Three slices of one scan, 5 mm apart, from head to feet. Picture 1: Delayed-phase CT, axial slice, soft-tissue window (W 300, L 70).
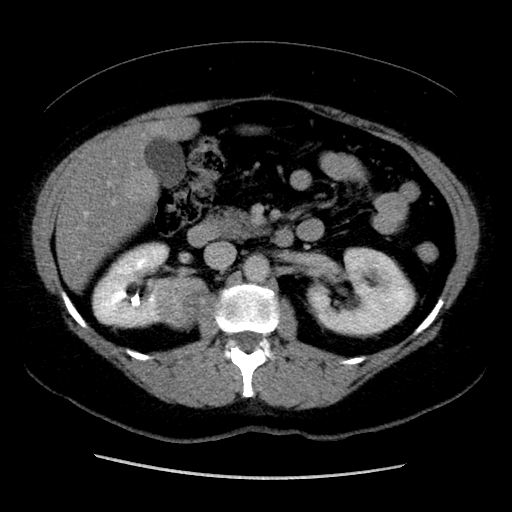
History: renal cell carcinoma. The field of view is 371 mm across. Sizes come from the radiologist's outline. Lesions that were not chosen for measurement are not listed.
Lesions selected for measurement:
- Lesion in the liver: 2.6 cm in long axis
- Right renal mass: 4.3 cm in long axis
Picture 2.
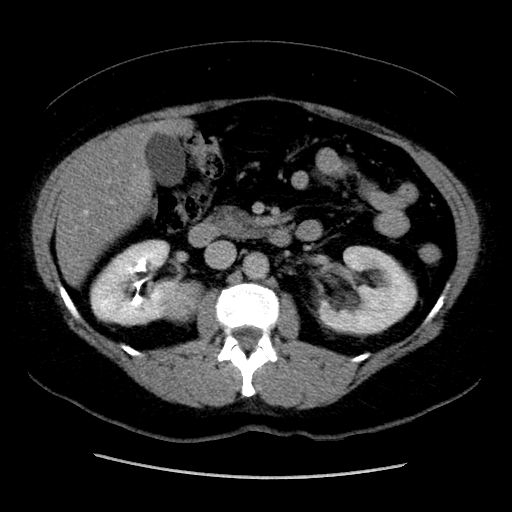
- Lesion in the liver: 2.3 cm in long axis
- Right renal mass: 3.8 × 3.4 cm
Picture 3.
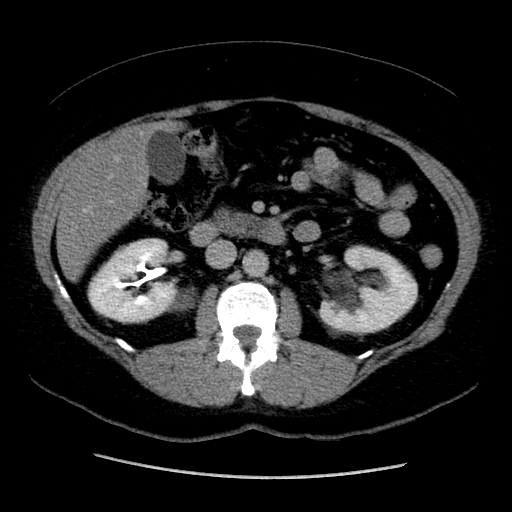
- Outer part of the lesion in the liver: 1.0 cm in long axis
- Outer part of the right renal mass: 2.2 × 1.6 cm